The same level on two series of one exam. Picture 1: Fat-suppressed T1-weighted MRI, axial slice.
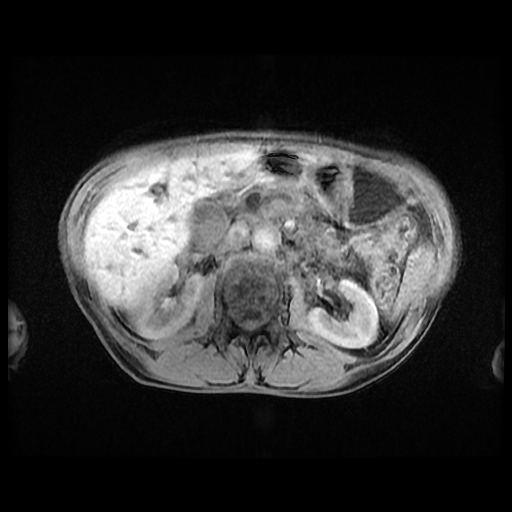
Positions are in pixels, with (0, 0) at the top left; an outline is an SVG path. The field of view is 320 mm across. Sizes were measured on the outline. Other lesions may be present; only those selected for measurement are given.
Outlined region along the pancreatic duct: 20 × 6 mm; outline M271 193H286L292 197L293 199V202L290 204L287 203L286 201L284 199H276L267 203H263L262 202V198L263 196Z.
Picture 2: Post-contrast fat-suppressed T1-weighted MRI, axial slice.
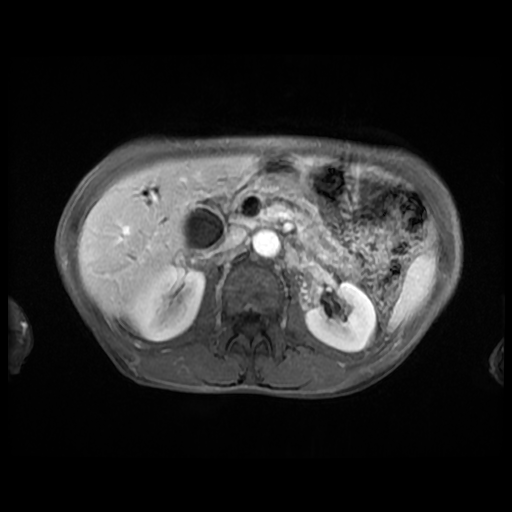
Outlined region along the pancreatic duct: 53 mm in long axis; outline M284 196L311 209L325 236L338 250H323L307 217L282 204L273 202L272 197Z.